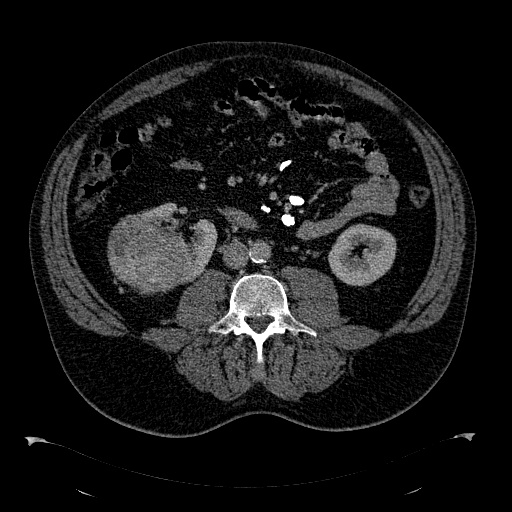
Contrast-enhanced CT, axial slice, soft-tissue window.
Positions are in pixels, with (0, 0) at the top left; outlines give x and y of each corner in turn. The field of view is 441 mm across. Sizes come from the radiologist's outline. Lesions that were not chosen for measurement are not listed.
- Right renal mass: 7.9 × 6.1 cm; <outline>134 214 154 218 162 227 172 227 181 234 191 255 191 276 186 282 158 293 147 294 125 283 114 274 109 261 108 245 113 227 123 218</outline>
The right renal mass proved to be clear cell renal cell carcinoma.